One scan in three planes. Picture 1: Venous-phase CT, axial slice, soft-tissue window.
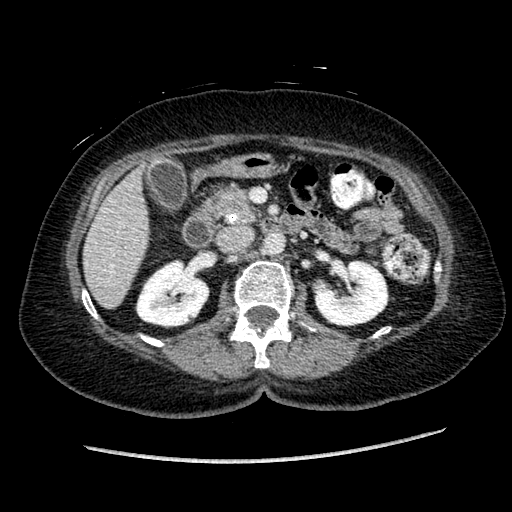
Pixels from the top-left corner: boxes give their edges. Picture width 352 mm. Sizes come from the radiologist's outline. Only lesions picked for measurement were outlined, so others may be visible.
- Pancreatic head mass: 30 mm in long axis; box (left=219, top=187, right=255, bottom=224)
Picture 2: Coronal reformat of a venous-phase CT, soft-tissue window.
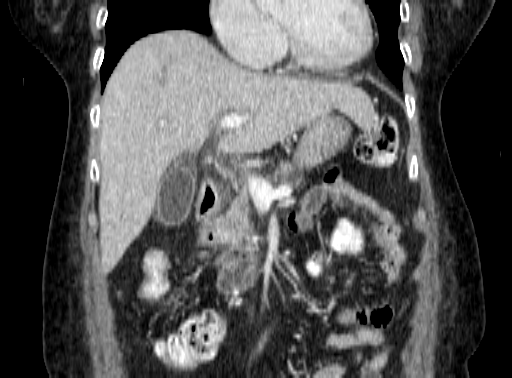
- Pancreatic head mass: 29 × 26 mm; box (left=215, top=211, right=252, bottom=250)
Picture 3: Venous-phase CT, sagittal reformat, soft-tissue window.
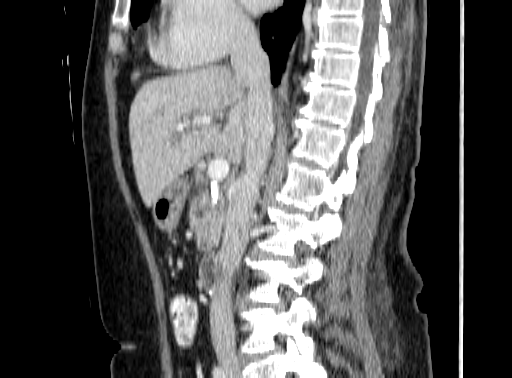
- Pancreatic head mass: 31 × 25 mm; box (left=188, top=211, right=224, bottom=250)
In three dimensions the pancreatic head mass is 31 × 20 × 28 mm (long axis, short axis, height), with a volume near 8.6 mL.
Pathology of the pancreatic head mass: ductal adenocarcinoma of the pancreas.